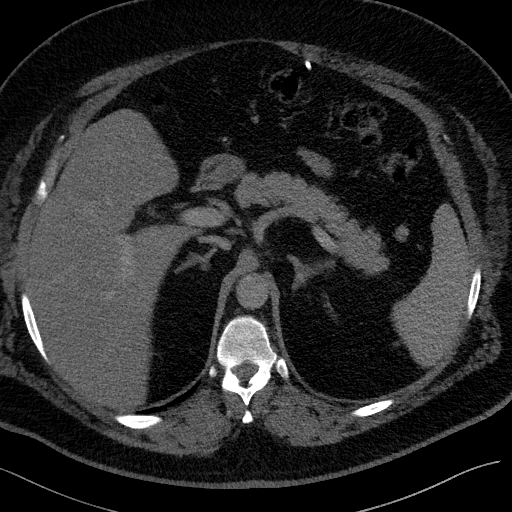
Picture 1: Axial slice of a CT, soft-tissue window (W 450, L 110).
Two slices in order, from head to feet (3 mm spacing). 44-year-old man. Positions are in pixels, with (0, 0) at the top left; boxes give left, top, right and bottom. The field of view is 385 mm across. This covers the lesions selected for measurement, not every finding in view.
[{"finding": "outer part of the right adrenal lesion", "details": "0.9 cm in long axis", "box": "<box>201 261 210 270</box>"}, {"finding": "abdominal lymph node", "details": "1.3 × 1.1 cm", "box": "<box>394 226 408 241</box>"}]
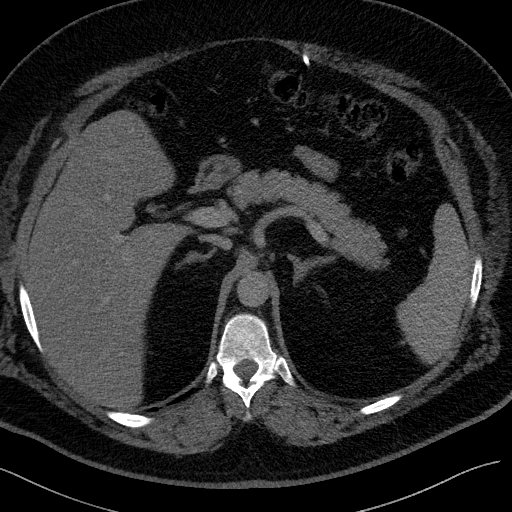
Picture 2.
[{"finding": "abdominal lymph node", "details": "0.8 × 0.7 cm", "box": "<box>397 228 407 237</box>"}]